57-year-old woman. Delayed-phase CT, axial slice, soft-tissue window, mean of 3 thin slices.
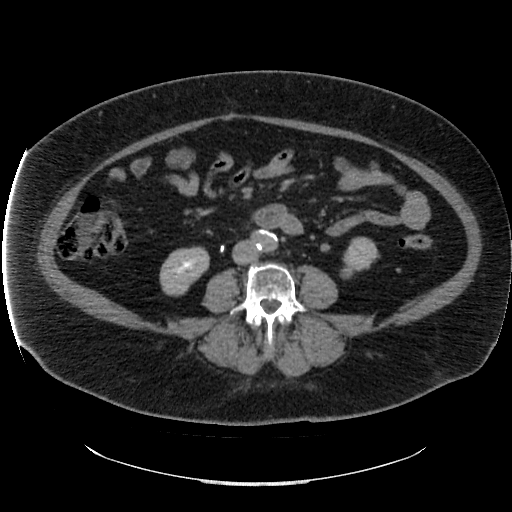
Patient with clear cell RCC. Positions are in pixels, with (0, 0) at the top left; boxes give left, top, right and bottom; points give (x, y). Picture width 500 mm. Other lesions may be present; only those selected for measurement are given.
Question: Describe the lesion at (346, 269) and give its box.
Answer: Edge of the mass in the left kidney, 16 mm in long axis; <box>341 265 354 279</box>.